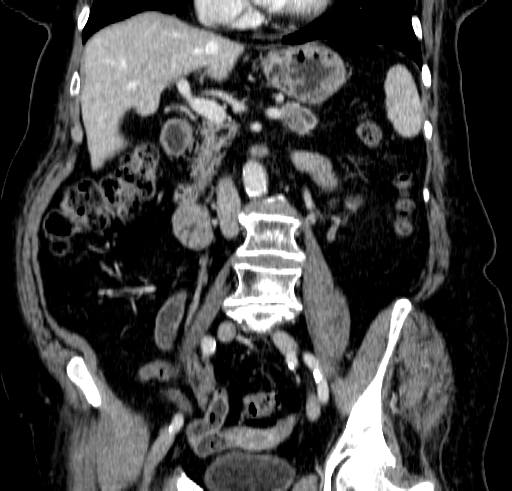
Venous-phase CT, coronal reformat, soft-tissue window.
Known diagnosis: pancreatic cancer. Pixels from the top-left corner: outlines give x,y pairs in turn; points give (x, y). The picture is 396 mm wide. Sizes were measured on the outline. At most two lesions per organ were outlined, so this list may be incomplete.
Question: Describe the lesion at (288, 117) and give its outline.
Answer: Tumor in the pancreas, 26 mm in long axis; outline (286,106,305,106,314,117,304,119,304,133,297,133,291,127,283,125,281,117).